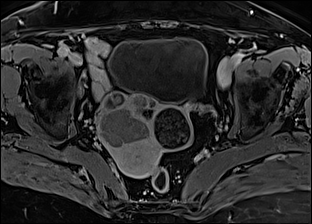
Picture 1: Axial slice of a post-contrast fat-suppressed T1-weighted MRI. 279 mm wide.
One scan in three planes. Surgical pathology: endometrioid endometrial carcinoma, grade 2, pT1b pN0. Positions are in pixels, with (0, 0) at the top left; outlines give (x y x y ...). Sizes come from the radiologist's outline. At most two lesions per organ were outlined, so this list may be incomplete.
FINDINGS: Tumor-bearing uterus: 9.1 × 7.3 cm; outline (112 91 120 91 129 96 142 94 160 104 180 106 187 112 192 123 192 144 178 151 162 153 154 174 143 178 127 176 120 171 96 132 98 107 105 95).
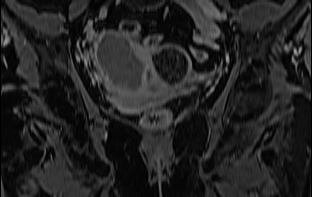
Picture 2: Coronal reformat of a post-contrast fat-suppressed T1-weighted MRI. 279 mm wide.
FINDINGS: The tumor-bearing uterus is seen (9.3 cm in long axis); outline (103 31 118 31 142 47 184 47 193 69 191 80 179 90 176 97 152 111 122 113 106 99 109 90 96 66 93 47).
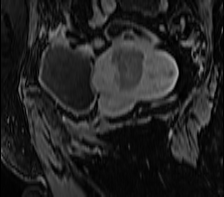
Picture 3: Sagittal reformat of a post-contrast fat-suppressed T1-weighted MRI. 200 mm wide.
FINDINGS: The tumor-bearing uterus is seen (8.2 cm in long axis); outline (116 38 127 38 168 52 177 65 178 79 166 97 135 102 126 113 104 113 98 109 100 94 92 82 98 56).
In three dimensions the tumor-bearing uterus is 9.1 × 7.3 × 7.4 cm (long axis, short axis, height), with a volume near 210 mL.